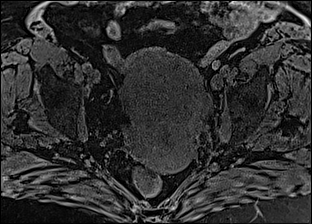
Picture 1: Axial slice of a post-contrast fat-suppressed T1-weighted MRI.
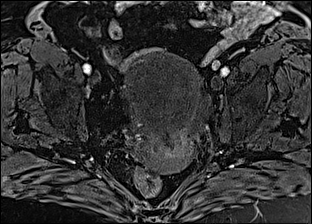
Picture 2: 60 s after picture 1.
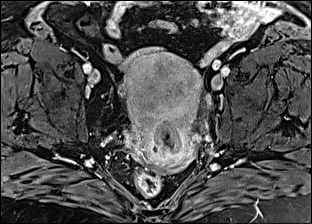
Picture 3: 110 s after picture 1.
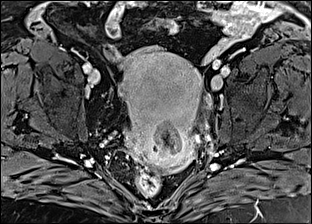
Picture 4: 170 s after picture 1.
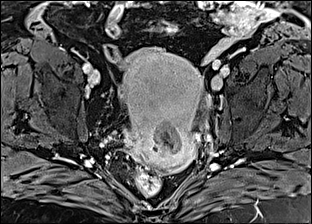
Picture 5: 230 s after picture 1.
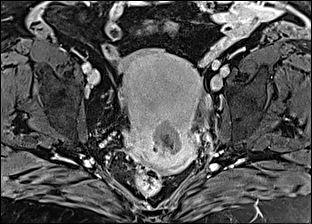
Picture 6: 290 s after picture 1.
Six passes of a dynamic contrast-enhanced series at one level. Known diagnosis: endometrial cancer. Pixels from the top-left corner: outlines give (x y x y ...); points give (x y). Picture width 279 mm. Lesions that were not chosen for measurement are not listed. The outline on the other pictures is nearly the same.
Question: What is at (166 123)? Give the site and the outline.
Answer: Uterus with the tumor inside it, 10.9 × 7.0 cm; outline (160 53 178 55 192 63 201 81 198 105 190 125 191 131 199 142 194 161 175 173 151 169 137 157 131 141 130 105 123 85 124 75 136 60).